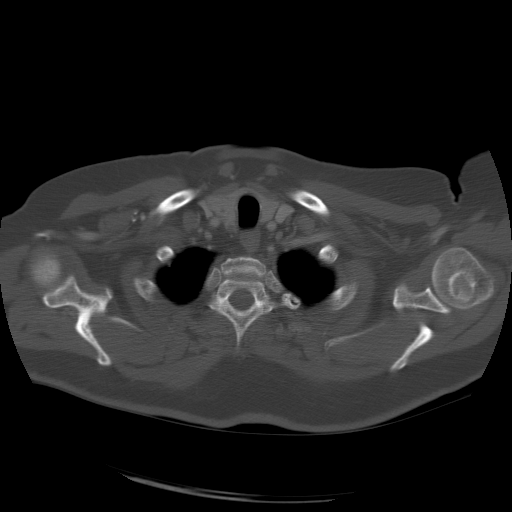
Picture 1: CT, axial slice, bone window (W 1800, L 400), mean of 3 thin slices.
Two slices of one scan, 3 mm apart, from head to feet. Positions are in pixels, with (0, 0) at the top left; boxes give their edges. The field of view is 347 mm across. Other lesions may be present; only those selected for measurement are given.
[{"finding": "lesion in the left humerus", "details": "2.1 cm in long axis", "box": "(left=450, top=271, right=473, bottom=300)"}]
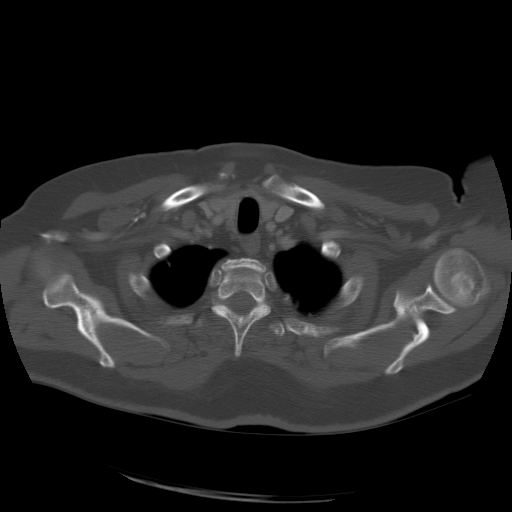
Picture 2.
[{"finding": "lesion in the left humerus", "details": "1.7 cm in long axis", "box": "(left=452, top=272, right=473, bottom=296)"}]